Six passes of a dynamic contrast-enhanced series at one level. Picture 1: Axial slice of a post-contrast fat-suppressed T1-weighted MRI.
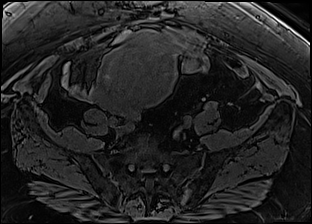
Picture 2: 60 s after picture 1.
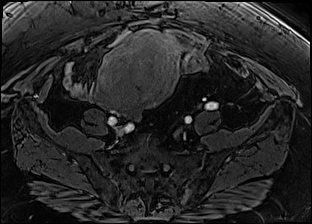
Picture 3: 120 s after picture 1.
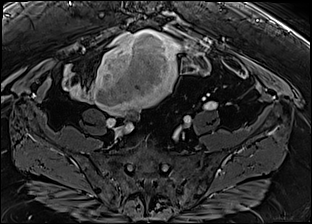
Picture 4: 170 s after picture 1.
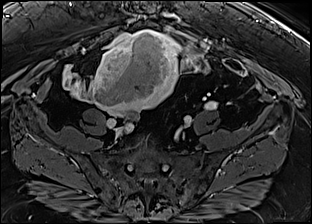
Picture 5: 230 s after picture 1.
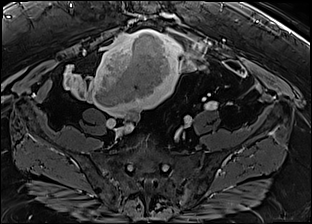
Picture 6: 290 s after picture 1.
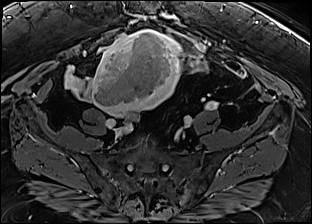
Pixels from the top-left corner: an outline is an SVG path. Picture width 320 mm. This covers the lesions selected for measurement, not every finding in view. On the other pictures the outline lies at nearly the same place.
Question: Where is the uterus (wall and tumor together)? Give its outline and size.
Answer: Outline M143 29L154 30L175 40L182 48L179 58V76L173 93L150 109L129 111L122 117H117L104 112L92 101L93 79L107 49L132 33Z, 108 × 77 mm.
Signal of the uterus (wall and tumor together), relative to picture 1: 1.3× on picture 2, 2.3× on picture 3, 2.3× on picture 4, 2.3× on picture 5 and 2.3× on picture 6.
Pathology of the tumor in the uterus: endometrial carcinoma, endometrioid type.